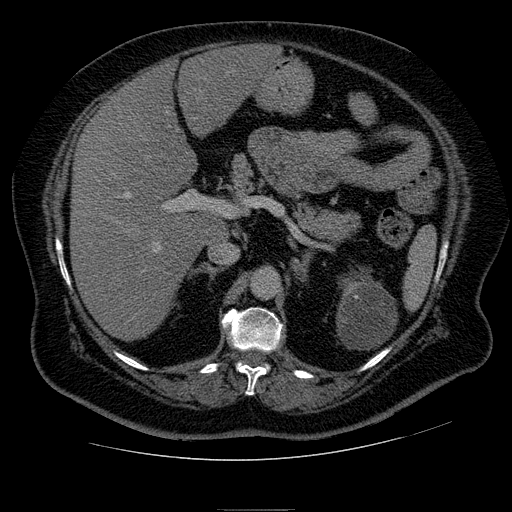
Picture 1: Contrast-enhanced CT, axial slice, soft-tissue window (W 450, L 110).
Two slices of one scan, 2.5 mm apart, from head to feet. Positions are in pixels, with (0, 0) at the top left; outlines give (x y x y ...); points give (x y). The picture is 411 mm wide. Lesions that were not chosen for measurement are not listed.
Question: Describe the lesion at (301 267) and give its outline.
Answer: Outer part of the left adrenal mass, 20 × 11 mm; outline (294 260 298 261 306 267 308 274 308 278 306 281 300 281 295 278 291 270 290 265 291 261).
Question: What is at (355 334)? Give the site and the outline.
Answer: Mass in the left kidney, 57 × 50 mm, mean 25 HU; outline (356 282 375 283 386 289 394 300 397 309 393 332 385 342 371 348 348 348 341 342 336 327 336 312 340 298 344 290).
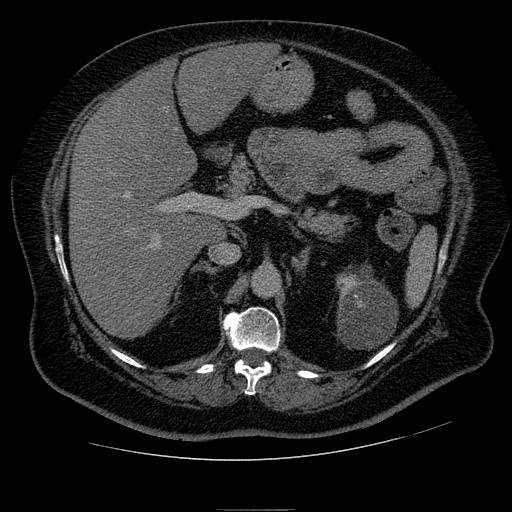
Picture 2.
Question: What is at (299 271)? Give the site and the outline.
Answer: Edge of the left adrenal mass, 16 mm in long axis; outline (296 260 303 266 305 273 304 277 297 275 292 264 293 261).
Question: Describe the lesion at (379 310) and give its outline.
Answer: Mass in the left kidney, 57 × 53 mm, mean 30 HU; outline (355 282 376 282 395 299 398 308 394 331 385 341 375 346 348 346 338 340 337 334 340 294 342 289).